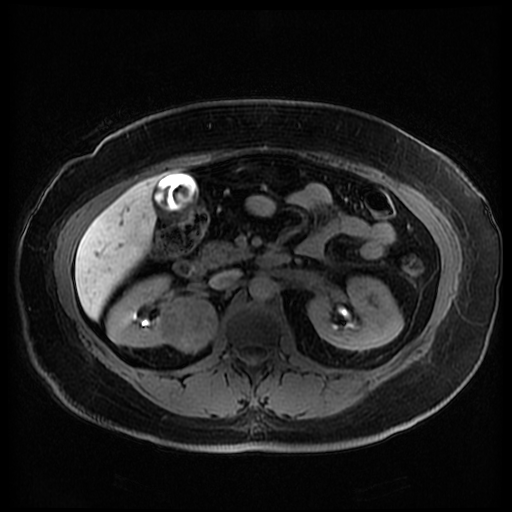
Picture 1: Post-contrast fat-suppressed T1-weighted MRI, axial slice.
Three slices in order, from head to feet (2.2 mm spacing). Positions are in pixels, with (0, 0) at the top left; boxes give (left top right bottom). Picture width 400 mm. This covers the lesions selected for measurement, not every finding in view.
[{"finding": "right renal mass", "details": "4.6 × 4.2 cm", "box": "(160 298 217 350)"}]
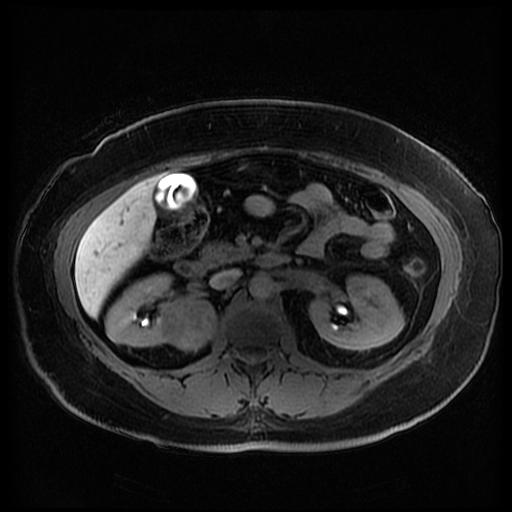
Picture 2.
[{"finding": "right renal mass", "details": "4.5 × 4.0 cm", "box": "(160 299 216 349)"}]
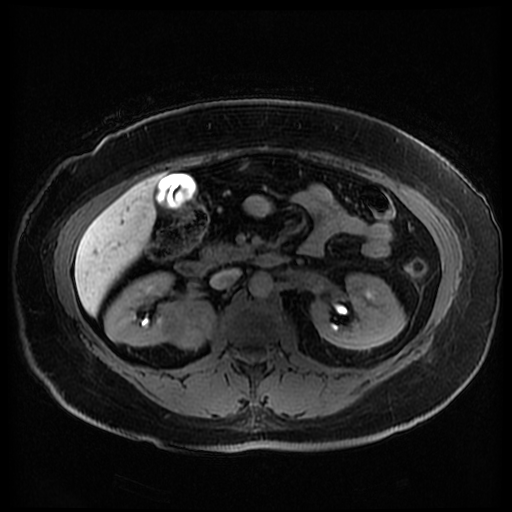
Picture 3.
[{"finding": "right renal mass", "details": "4.5 × 4.0 cm", "box": "(159 297 215 347)"}]